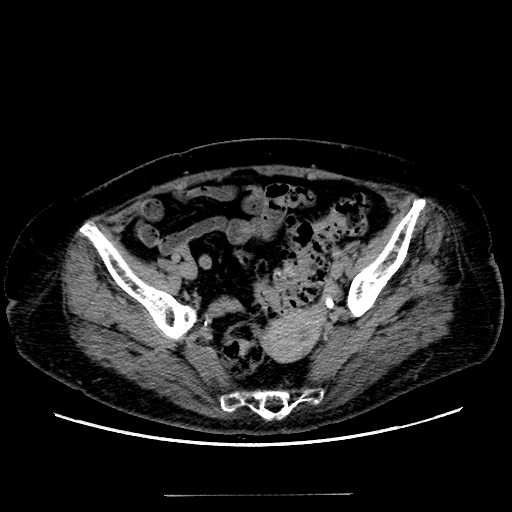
Picture 1: Contrast-enhanced CT, axial slice, soft-tissue window (W 300, L 70).
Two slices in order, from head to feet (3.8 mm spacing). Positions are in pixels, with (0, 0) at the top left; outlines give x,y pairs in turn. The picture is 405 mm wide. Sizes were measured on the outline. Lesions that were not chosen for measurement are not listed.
FINDINGS: The picture shows the outer part of the tumor in the uterus, 15 × 13 mm; outline (296,328,307,328,311,333,311,339,307,342,297,341,295,337).
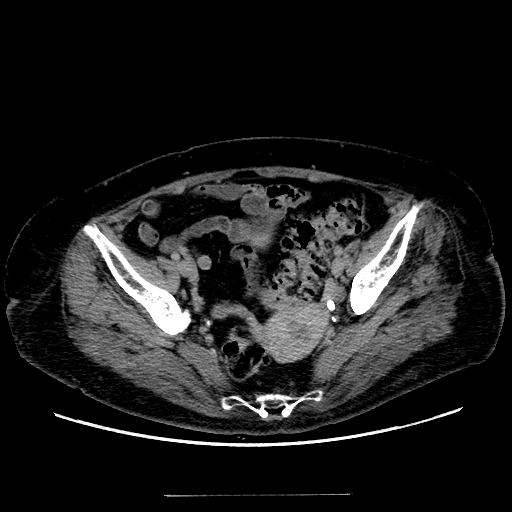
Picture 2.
FINDINGS: The picture shows a tumor in the uterus, 25 mm in long axis, mean 70 HU; outline (296,317,302,321,308,322,312,325,313,329,313,336,311,342,306,344,300,344,295,343,288,337,286,330,286,324,289,318).
IMPRESSION: Pathology of the tumor in the uterus: endometrioid endometrial carcinoma.